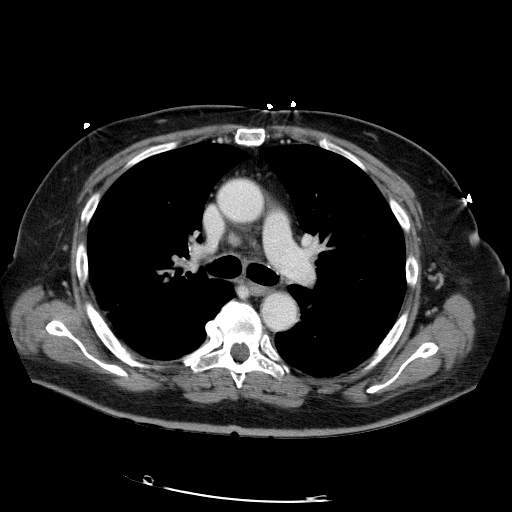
Picture 1: Axial slice of a contrast-enhanced CT through the chest, soft-tissue window (W 350, L 50), mean of 3 thin slices.
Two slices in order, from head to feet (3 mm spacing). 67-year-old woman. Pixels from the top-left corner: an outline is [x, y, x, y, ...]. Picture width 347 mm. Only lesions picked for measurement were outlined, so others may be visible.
FINDINGS: The outer part of the mediastinal lymph node (no. 1) is seen (8 mm in short axis); outline [228, 233, 234, 233, 240, 237, 239, 245, 233, 245, 228, 242].
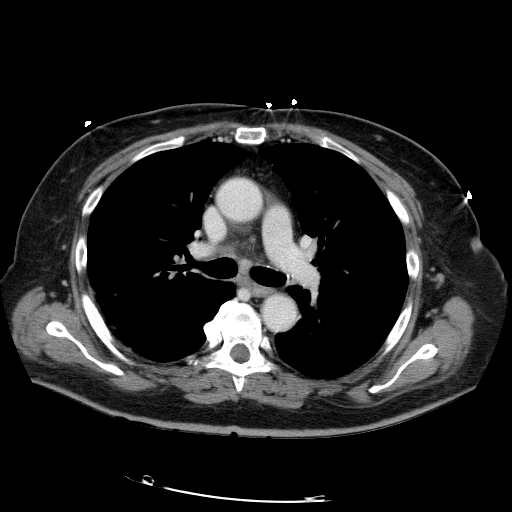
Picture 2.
FINDINGS: A mediastinal lymph node (no. 2) is seen (9 mm in short axis); outline [244, 259, 250, 260, 251, 263, 248, 270, 249, 279, 247, 284, 240, 285, 236, 282, 236, 279, 239, 272, 239, 261].